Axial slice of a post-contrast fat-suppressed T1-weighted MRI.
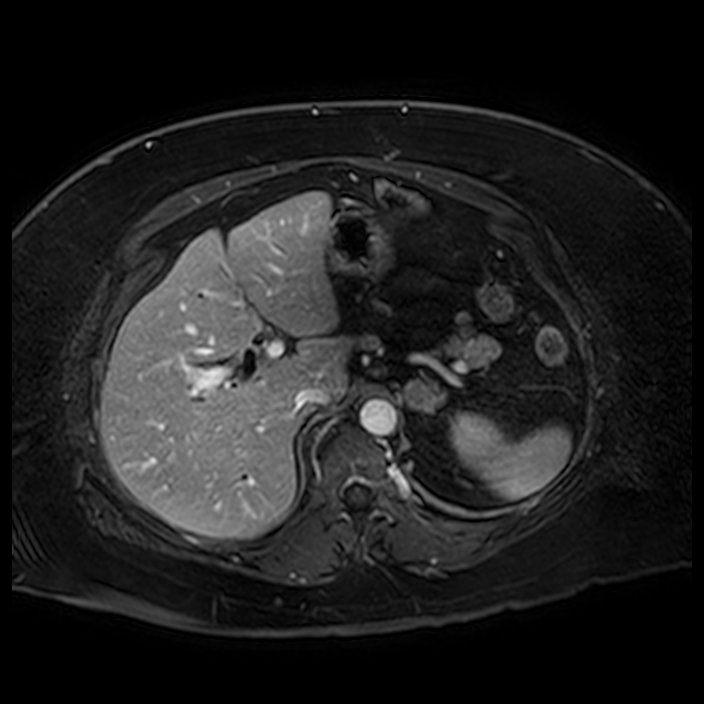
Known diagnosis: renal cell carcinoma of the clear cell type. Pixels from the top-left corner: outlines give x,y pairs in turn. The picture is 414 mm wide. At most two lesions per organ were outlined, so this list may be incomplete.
Measured lesion:
- Left adrenal lesion: 18 × 18 mm; outline (414,378,418,378,425,381,430,392,430,398,427,404,417,408,413,408,407,405,402,397,403,384,408,380)